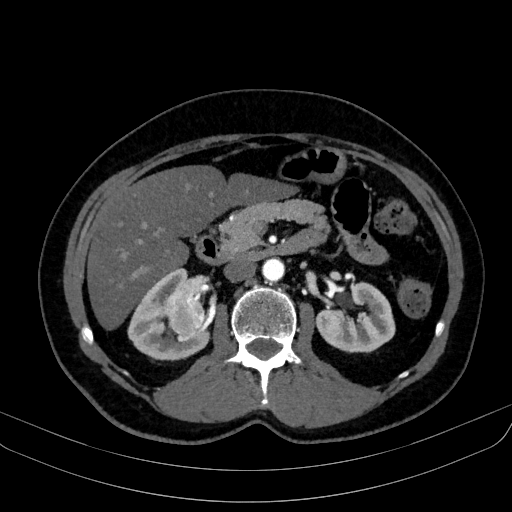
Picture 1: Axial slice of an arterial-phase CT, soft-tissue window (W 400, L 90).
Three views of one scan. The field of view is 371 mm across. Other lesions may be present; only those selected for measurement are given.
- Right renal mass: 33 × 28 mm
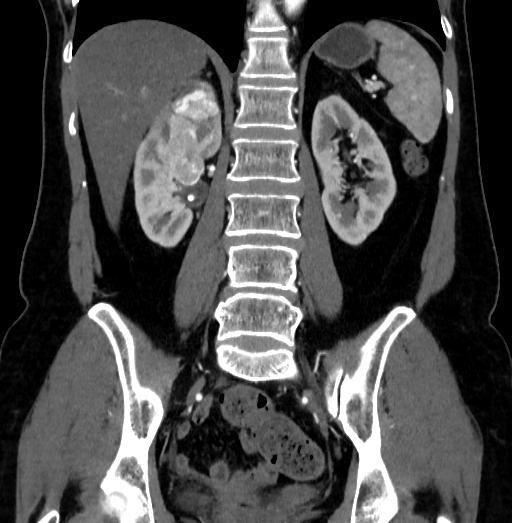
Picture 2: Contrast-enhanced CT (arterial phase), coronal reformat, soft-tissue window (W 400, L 90).
- Right renal mass: 52 × 29 mm
- Tumor in the right kidney: 36 × 31 mm
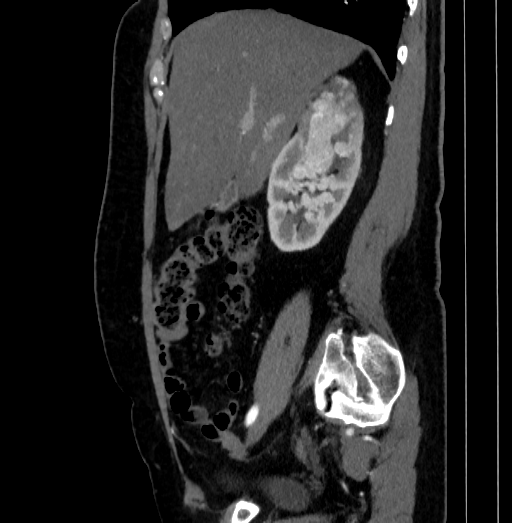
Picture 3: Sagittal reformat of a contrast-enhanced CT (arterial phase), soft-tissue window (W 400, L 90).
- Right renal mass: 45 × 22 mm
- Tumor in the right kidney: 38 × 30 mm
Over the whole scan the right renal mass measures 33 × 28 × 50 mm (long axis, short axis, height), about 22 mL.
Tissue diagnosis of the tumor in the right kidney: clear cell RCC.